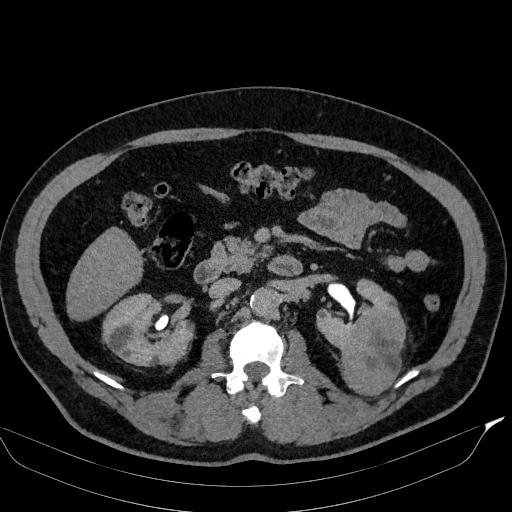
Picture 1: Delayed-phase CT, axial slice, soft-tissue window (W 350, L 50).
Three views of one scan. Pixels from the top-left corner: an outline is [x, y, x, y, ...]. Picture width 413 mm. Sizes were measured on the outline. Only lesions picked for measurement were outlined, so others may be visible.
Tumor in the left kidney: 77 × 54 mm; outline [378, 304, 387, 304, 397, 309, 405, 327, 400, 366, 394, 379, 385, 390, 378, 394, 359, 394, 350, 388, 341, 371, 339, 339, 341, 330, 368, 308].
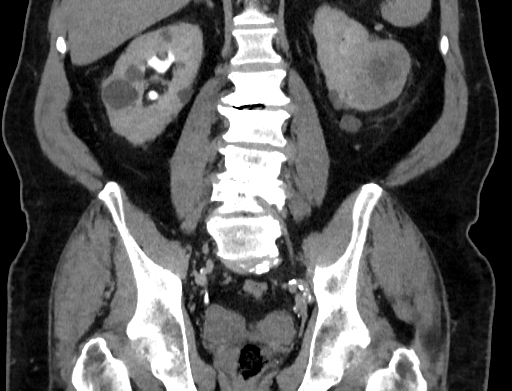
Picture 2: Coronal reformat of a contrast-enhanced CT (delayed phase), soft-tissue window (W 350, L 50).
The picture shows a tumor in the left kidney, 66 × 56 mm; outline [371, 34, 375, 34, 379, 39, 395, 40, 407, 50, 410, 58, 410, 69, 400, 93, 375, 109, 358, 109, 342, 100, 338, 92, 339, 82, 344, 74, 341, 58, 353, 43].
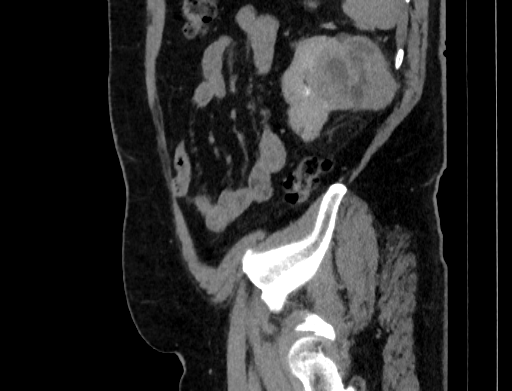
Picture 3: Sagittal reformat of a contrast-enhanced CT (delayed phase), soft-tissue window (W 350, L 50).
A tumor in the left kidney is seen (86 × 64 mm); outline [337, 34, 368, 37, 377, 46, 389, 68, 394, 82, 394, 93, 388, 105, 380, 109, 330, 109, 314, 105, 307, 90, 305, 69, 294, 58, 296, 52, 311, 43, 331, 39].
In three dimensions the tumor in the left kidney is 77 × 54 × 61 mm (long axis, short axis, height), with a volume near 140 mL.
Tissue diagnosis of the tumor in the left kidney: clear cell renal cell carcinoma.